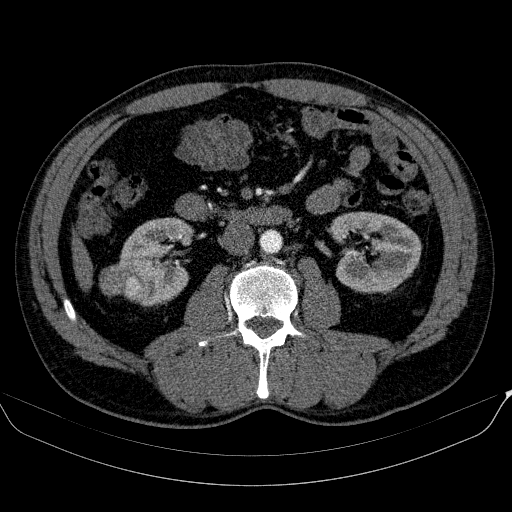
Picture 1: Arterial-phase CT, axial slice, soft-tissue window (W 400, L 90).
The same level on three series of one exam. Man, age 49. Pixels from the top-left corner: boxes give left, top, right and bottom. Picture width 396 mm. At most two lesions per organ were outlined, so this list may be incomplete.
[{"finding": "right renal mass", "details": "26 × 23 mm, averaging 65 HU", "box": "<box>99 264 128 297</box>"}]
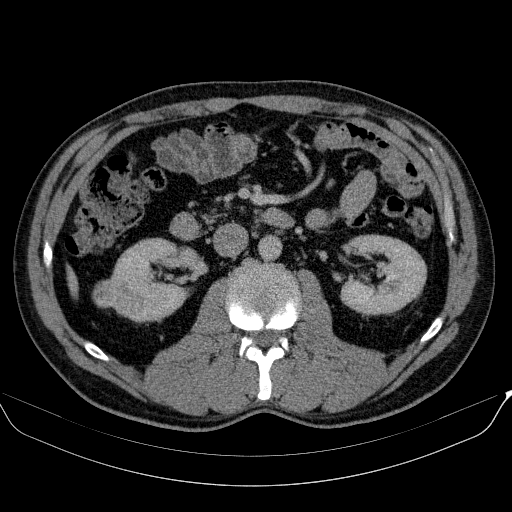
Picture 2: Contrast-enhanced CT, axial slice, soft-tissue window (W 360, L 60).
[{"finding": "right renal mass", "details": "45 mm in long axis, averaging 75 HU", "box": "<box>92 278 145 319</box>"}]
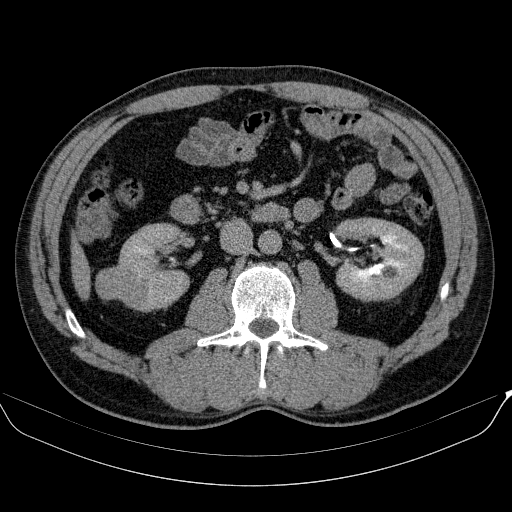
Picture 3: Axial slice of a contrast-enhanced CT, soft-tissue window (W 350, L 50).
[{"finding": "right renal mass", "details": "28 × 26 mm, averaging 50 HU", "box": "<box>94 266 128 301</box>"}]
The right renal mass measures 65 HU on picture 1 (arterial phase), 75 HU on picture 2 and 50 HU on picture 3.
The right renal mass proved to be clear cell renal cell carcinoma.